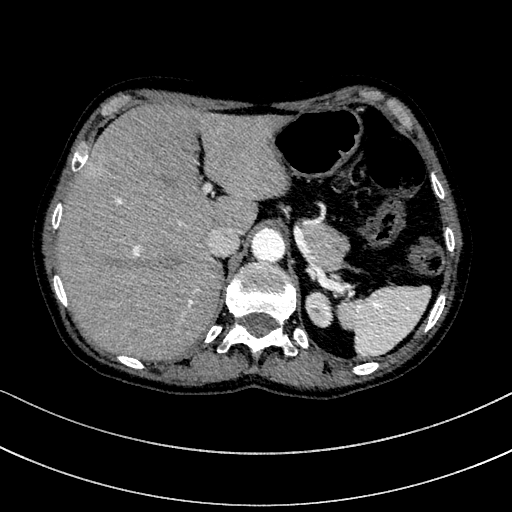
Picture 1: Contrast-enhanced CT, axial slice, soft-tissue window (W 300, L 70).
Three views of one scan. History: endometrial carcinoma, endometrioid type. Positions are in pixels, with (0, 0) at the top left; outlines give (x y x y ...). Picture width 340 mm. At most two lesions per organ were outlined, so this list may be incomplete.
FINDINGS: Hepatic lesion: 1.4 cm in long axis, averaging 120 HU; outline (92 161 97 161 102 168 101 175 95 178 83 177 82 173 84 166).
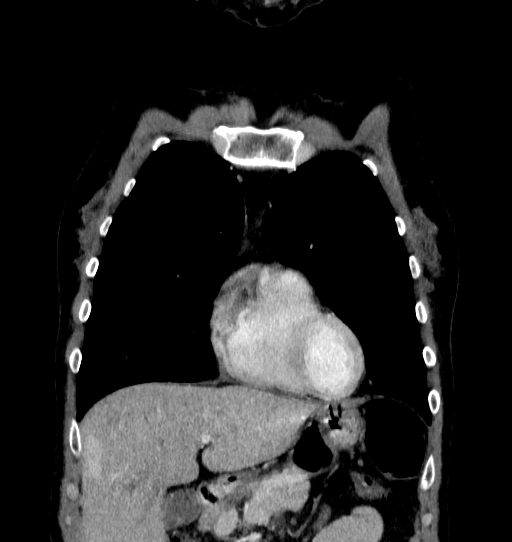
Picture 2: Contrast-enhanced CT, coronal reformat, soft-tissue window (W 300, L 70).
FINDINGS: A hepatic lesion is seen (2.9 × 1.3 cm, averaging 120 HU); outline (84 438 96 438 98 443 101 446 101 449 102 451 99 453 99 456 101 458 101 462 99 465 103 468 100 478 92 478 84 466 84 462 88 458 84 451 86 447 84 446 86 442).
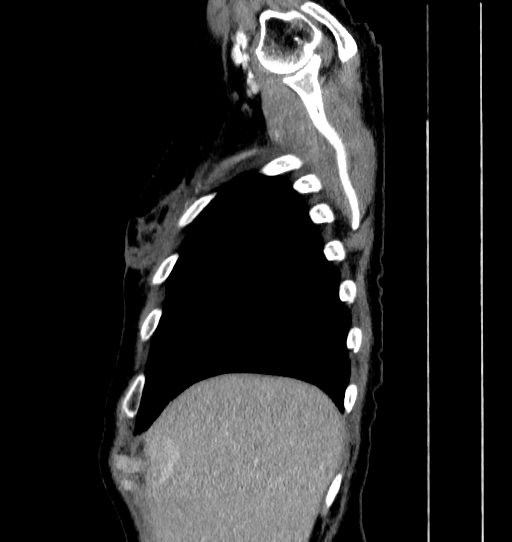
Picture 3: Contrast-enhanced CT, sagittal reformat, soft-tissue window (W 300, L 70).
FINDINGS: Hepatic lesion: 2.8 × 1.2 cm, about 120 HU; outline (163 438 171 438 172 443 178 447 179 457 173 464 173 473 168 478 161 478 158 466 159 462 163 461 165 453 161 451 165 448 161 443).
Whole hepatic lesion: 1.4 × 1.1 cm across and 2.7 cm from top to bottom; volume about 2.1 mL.